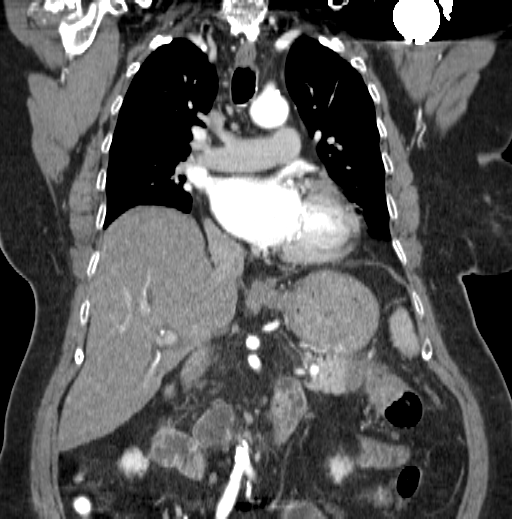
TECHNIQUE: Contrast-enhanced CT, coronal reformat, soft-tissue window (W 400, L 40).
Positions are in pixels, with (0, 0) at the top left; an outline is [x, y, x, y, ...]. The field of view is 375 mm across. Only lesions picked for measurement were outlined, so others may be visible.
FINDINGS: Pancreatic tail mass: 31 mm in long axis, about 45 HU; outline [345, 358, 351, 358, 354, 361, 368, 361, 376, 366, 378, 369, 364, 377, 364, 381, 361, 383, 358, 392, 344, 392, 345, 381, 347, 377, 346, 369, 343, 365].
IMPRESSION: Tissue diagnosis of the pancreatic tail mass: ductal adenocarcinoma of the pancreas.